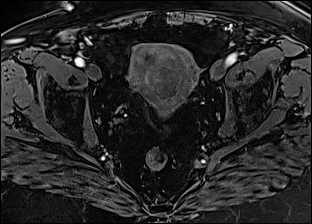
Picture 1: Post-contrast fat-suppressed T1-weighted MRI, axial slice.
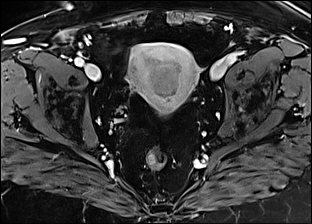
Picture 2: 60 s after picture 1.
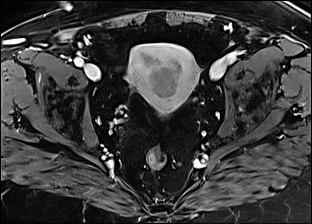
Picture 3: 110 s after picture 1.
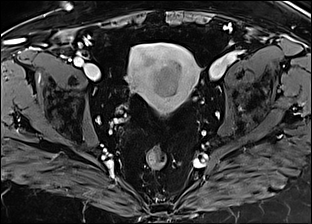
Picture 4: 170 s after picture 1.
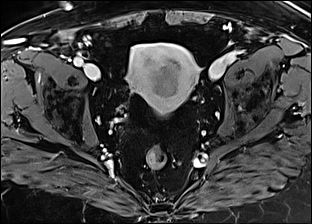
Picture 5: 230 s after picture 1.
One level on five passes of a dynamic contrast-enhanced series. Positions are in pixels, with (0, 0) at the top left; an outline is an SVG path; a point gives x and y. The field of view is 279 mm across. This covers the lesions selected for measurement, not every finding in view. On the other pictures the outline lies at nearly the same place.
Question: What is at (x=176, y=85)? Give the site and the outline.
Answer: Tumor-bearing uterus, 67 × 60 mm; outline M137 45H175L184 49L194 60L197 75L184 100L169 112L161 113L154 109L129 82L131 52Z.
Signal of the tumor-bearing uterus, relative to picture 1: 2.0× on picture 2, 2.1× on picture 3, 2.2× on picture 4 and 2.1× on picture 5.
Pathology of the tumor in the uterus: endometrioid endometrial carcinoma.